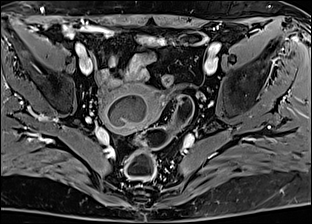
Picture 1: Axial slice of a post-contrast fat-suppressed T1-weighted MRI.
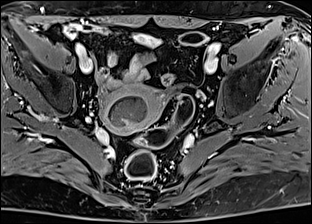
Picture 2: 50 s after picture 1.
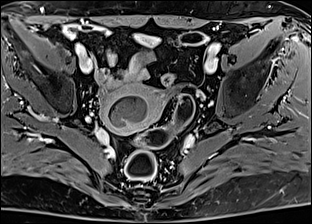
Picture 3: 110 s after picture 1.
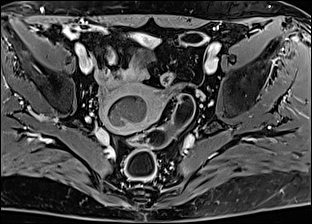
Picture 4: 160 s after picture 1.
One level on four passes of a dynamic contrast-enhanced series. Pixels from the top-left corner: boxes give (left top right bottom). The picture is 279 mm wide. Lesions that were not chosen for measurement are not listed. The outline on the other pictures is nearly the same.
The uterus with the tumor inside it is seen (5.6 cm in long axis); box (99 84 159 134).
Pathology of the tumor in the uterus: endometrioid endometrial carcinoma.